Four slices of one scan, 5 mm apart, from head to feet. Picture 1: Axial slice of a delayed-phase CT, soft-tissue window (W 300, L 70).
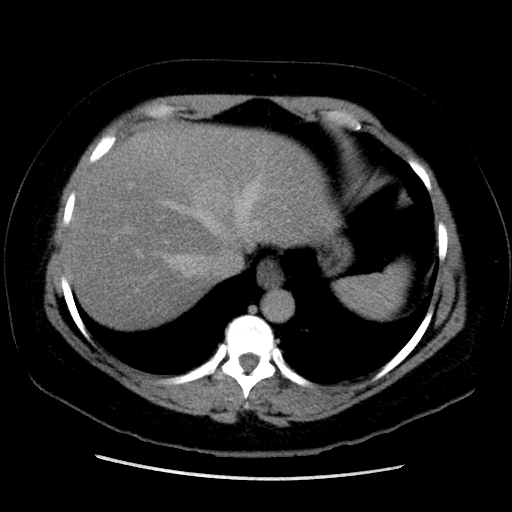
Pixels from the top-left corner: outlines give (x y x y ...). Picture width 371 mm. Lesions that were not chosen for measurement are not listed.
[{"finding": "hepatic lesion", "details": "30 × 24 mm, averaging 90 HU", "outline": "(220 181 232 193 233 206 229 213 224 214 207 211 200 208 196 202 195 194 196 189 206 182)"}]
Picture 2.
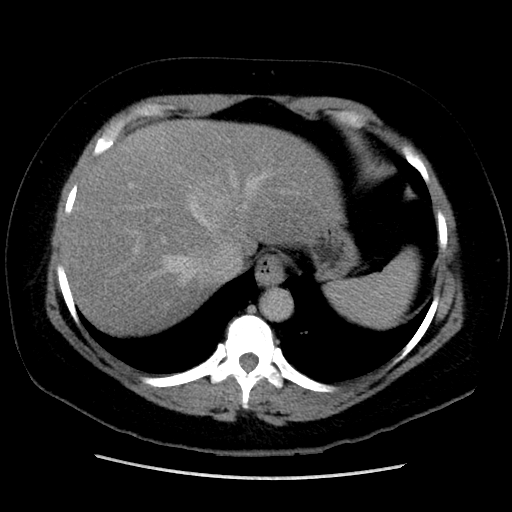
[{"finding": "hepatic lesion", "details": "29 mm in long axis, about 85 HU", "outline": "(204 177 218 177 227 184 232 200 232 204 229 209 221 213 216 213 205 210 199 205 197 199 197 192)"}]
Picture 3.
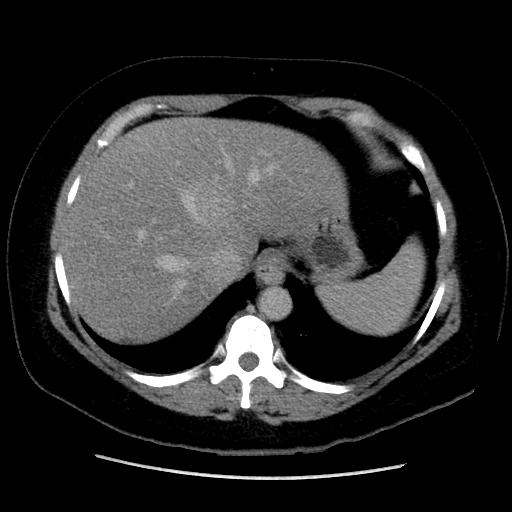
[{"finding": "hepatic lesion", "details": "29 × 26 mm, mean 85 HU", "outline": "(217 176 222 178 232 197 232 204 230 208 224 211 211 211 203 209 197 203 196 193 198 186 209 177)"}]
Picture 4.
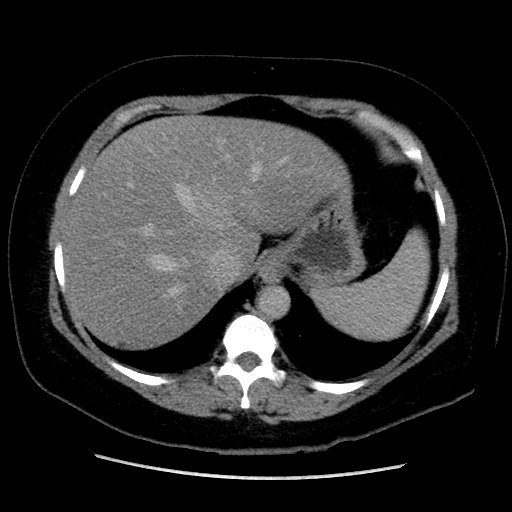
[{"finding": "hepatic lesion", "details": "26 mm in long axis, averaging 85 HU", "outline": "(205 185 217 185 222 186 226 192 229 200 229 205 227 211 220 215 209 215 204 213 200 208 197 201 198 191)"}]